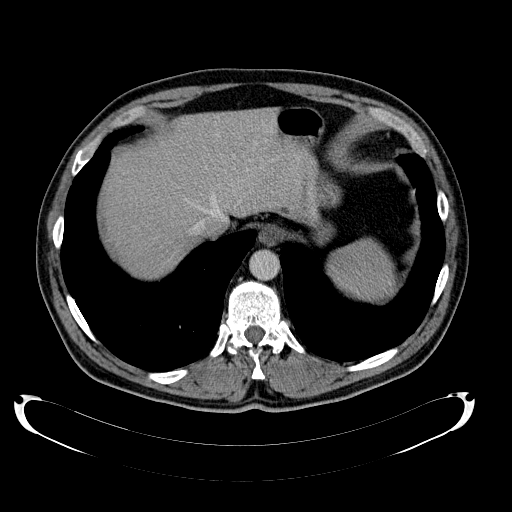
Venous-phase CT, axial slice, soft-tissue window, mean of 3 thin slices.
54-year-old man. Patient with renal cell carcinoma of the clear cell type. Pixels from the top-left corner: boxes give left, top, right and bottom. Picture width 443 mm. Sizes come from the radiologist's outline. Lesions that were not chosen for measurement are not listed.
[{"finding": "hepatic lesion", "details": "1.1 cm in long axis", "box": "<box>278 206 290 214</box>"}]